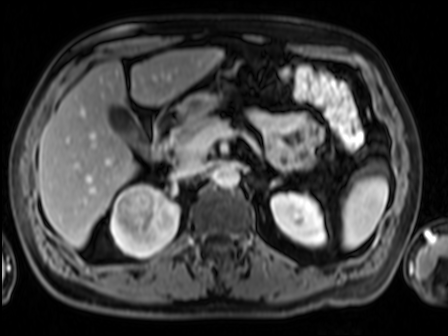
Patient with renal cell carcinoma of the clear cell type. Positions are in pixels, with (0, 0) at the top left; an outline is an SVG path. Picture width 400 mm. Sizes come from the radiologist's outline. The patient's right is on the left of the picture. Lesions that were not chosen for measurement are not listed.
- Mass in the right kidney: 5.4 × 5.1 cm; outline M141 185L153 187L163 194L170 209L171 220L167 231L159 238L138 243L121 234L114 219V207L121 192Z
Post-contrast fat-suppressed T1-weighted MRI, axial slice.